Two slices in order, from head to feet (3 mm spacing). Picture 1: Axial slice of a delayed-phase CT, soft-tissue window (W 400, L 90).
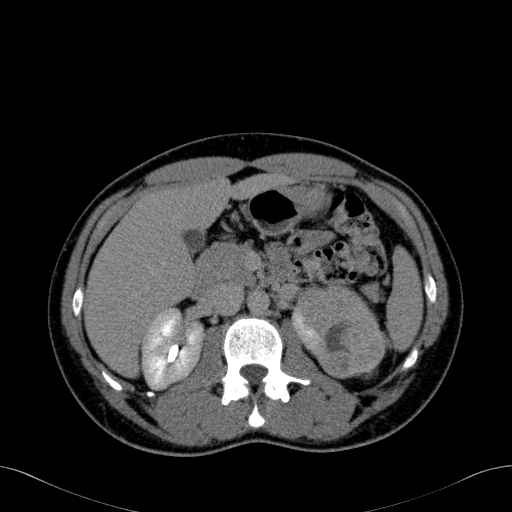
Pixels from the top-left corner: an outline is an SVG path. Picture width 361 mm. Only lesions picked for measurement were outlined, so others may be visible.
[{"finding": "left renal mass", "details": "79 × 53 mm, about 85 HU", "outline": "M344 285L365 300L377 319L386 341L384 356L372 377L368 379L355 376L339 378L331 376L323 370L308 349L311 333L297 311L298 297L303 289L311 286Z"}]
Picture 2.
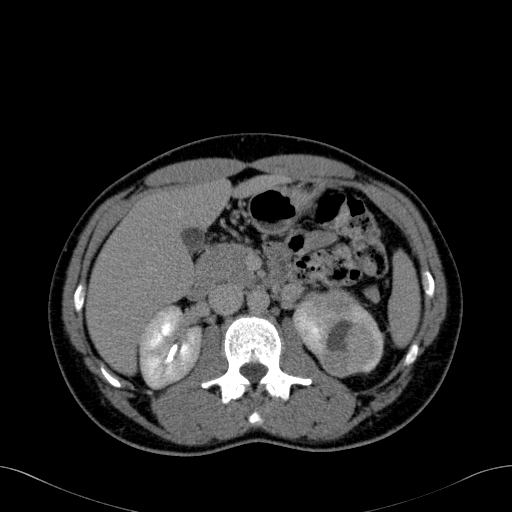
[{"finding": "left renal mass", "details": "67 × 47 mm, about 90 HU", "outline": "M341 289L355 299L379 341L376 358L365 368L342 377L325 371L314 350L315 328L301 309L303 298L311 292L325 293Z"}]